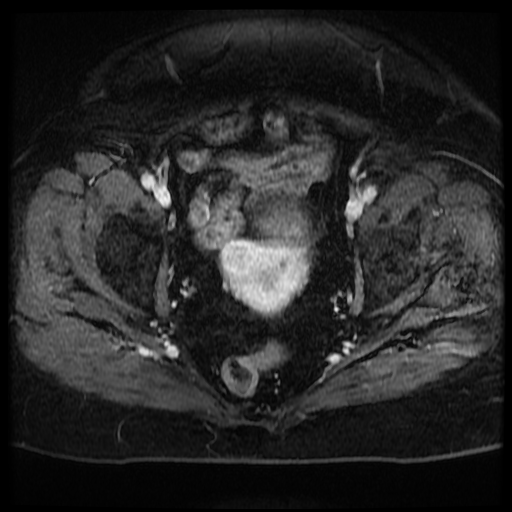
Picture 1: Axial slice of a post-contrast fat-suppressed T1-weighted MRI.
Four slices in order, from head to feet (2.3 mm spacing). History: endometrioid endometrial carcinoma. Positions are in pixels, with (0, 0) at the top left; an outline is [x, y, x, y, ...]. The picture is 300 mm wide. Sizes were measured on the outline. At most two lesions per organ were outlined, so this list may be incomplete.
The outlined region in the uterus is seen (2.2 × 1.9 cm); outline [247, 241, 251, 242, 256, 250, 256, 254, 251, 265, 246, 272, 241, 274, 234, 274, 229, 272, 223, 265, 222, 251, 227, 244, 232, 242]. The picture shows an endometrial mass, 2.9 cm in long axis; outline [280, 255, 288, 256, 291, 264, 273, 292, 263, 294, 248, 283, 247, 277, 251, 269, 257, 265, 271, 262].
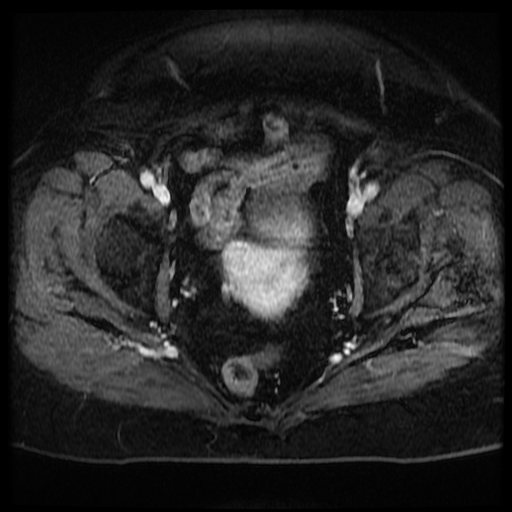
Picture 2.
Outlined region in the uterus: 2.0 × 1.9 cm; outline [232, 242, 246, 242, 252, 246, 254, 251, 254, 261, 252, 266, 243, 273, 230, 272, 224, 262, 224, 250]. The picture shows an endometrial mass, 2.6 × 1.5 cm; outline [281, 257, 287, 257, 291, 264, 289, 270, 273, 291, 269, 293, 263, 293, 254, 283, 255, 273, 269, 269].
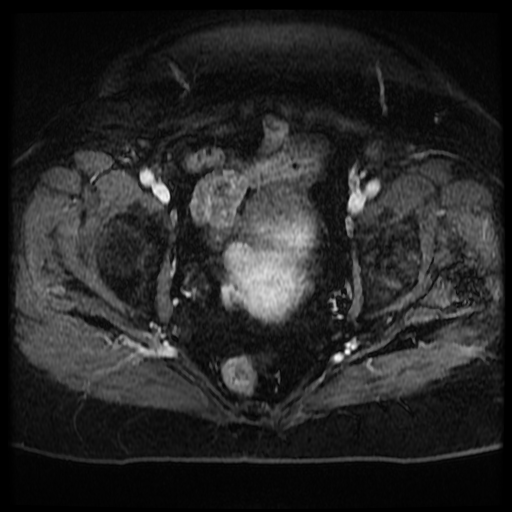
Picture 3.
Outlined region in the uterus: 1.9 × 1.7 cm; outline [235, 242, 247, 244, 254, 253, 254, 262, 247, 271, 239, 272, 232, 270, 229, 268, 225, 257, 227, 248]. Outer part of the endometrial mass: 1.3 cm in long axis; outline [275, 272, 280, 272, 282, 280, 278, 290, 273, 291, 262, 284, 262, 281, 265, 278].
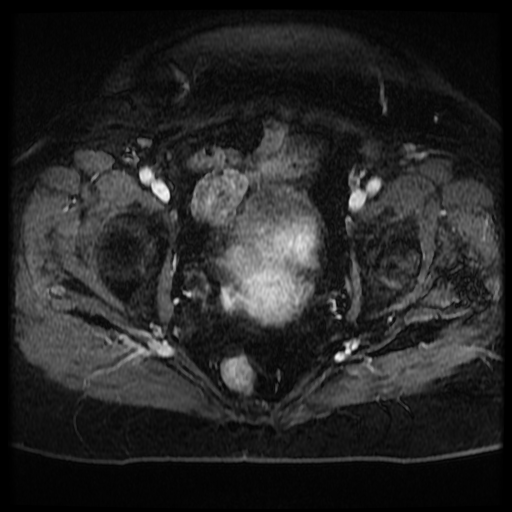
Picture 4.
The outlined region in the uterus is seen (1.7 cm in long axis); outline [244, 246, 249, 248, 251, 251, 253, 258, 253, 263, 248, 271, 238, 271, 229, 265, 228, 262, 228, 254, 233, 247].